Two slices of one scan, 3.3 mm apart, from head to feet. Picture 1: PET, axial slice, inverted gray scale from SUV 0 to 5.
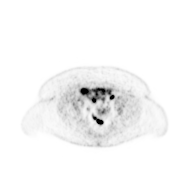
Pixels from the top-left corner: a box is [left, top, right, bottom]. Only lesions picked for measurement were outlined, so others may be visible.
- Endometrial mass: mean SUV about 2; box [97, 109, 105, 112]
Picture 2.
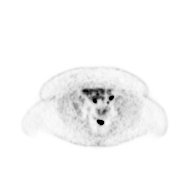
- Endometrial mass: mean SUV about 3; box [97, 109, 106, 114]